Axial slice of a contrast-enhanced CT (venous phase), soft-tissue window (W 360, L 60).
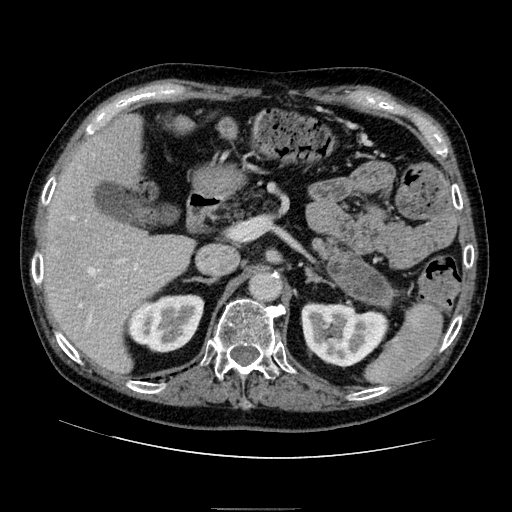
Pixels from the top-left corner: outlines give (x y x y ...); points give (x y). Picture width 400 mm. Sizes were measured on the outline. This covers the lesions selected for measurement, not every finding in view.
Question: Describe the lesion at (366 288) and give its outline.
Answer: Tumor in the pancreas, 69 mm in long axis, about 45 HU; outline (334 244 341 250 356 253 379 272 390 286 391 306 387 308 360 301 336 285 326 270 329 262 323 255 326 245).